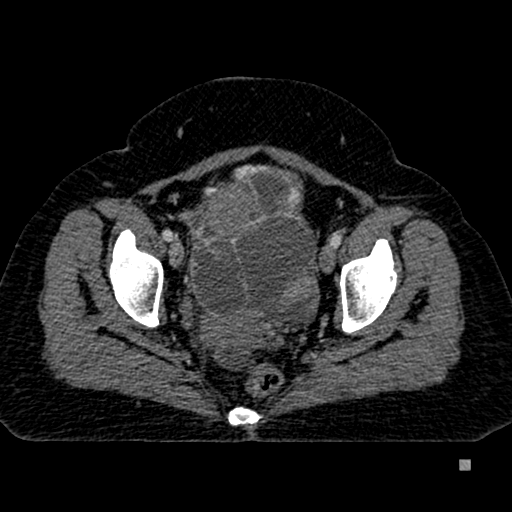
Picture 1: Venous-phase CT, axial slice, soft-tissue window (W 450, L 110).
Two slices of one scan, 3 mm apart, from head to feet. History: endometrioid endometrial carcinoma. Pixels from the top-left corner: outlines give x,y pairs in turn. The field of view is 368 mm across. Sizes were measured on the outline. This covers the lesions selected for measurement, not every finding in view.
FINDINGS: Tumor-bearing uterus: 148 mm in long axis; outline (247,166,282,169,295,173,303,182,300,211,308,223,313,237,319,292,318,305,308,325,297,330,287,331,250,353,247,362,241,365,226,366,219,363,200,335,199,310,192,291,188,266,191,232,182,217,205,200,208,187,228,180,237,169).
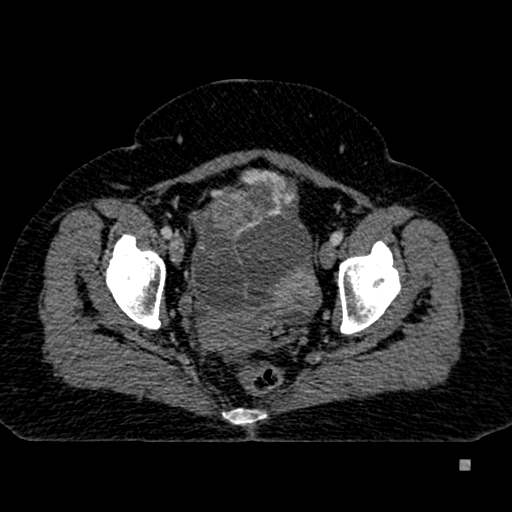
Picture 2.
FINDINGS: The tumor-bearing uterus is seen (139 × 97 mm); outline (270,168,286,175,299,190,301,215,313,237,314,263,321,296,316,311,310,318,304,321,284,323,274,331,262,349,247,355,231,357,202,345,196,335,190,272,191,253,196,237,194,215,199,208,209,203,210,197,214,192,238,187,251,170).